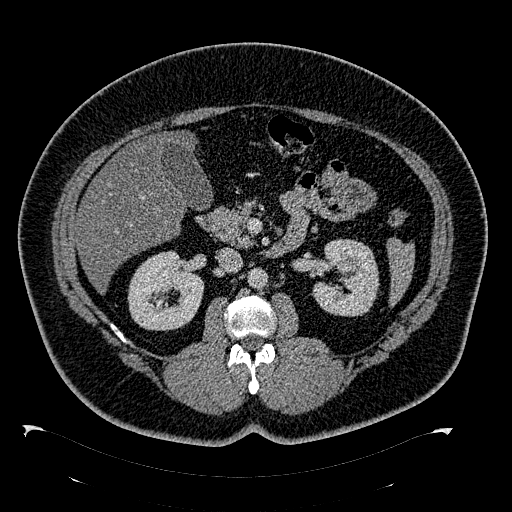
Axial slice of a venous-phase CT, soft-tissue window (W 350, L 50), mean of 3 thin slices.
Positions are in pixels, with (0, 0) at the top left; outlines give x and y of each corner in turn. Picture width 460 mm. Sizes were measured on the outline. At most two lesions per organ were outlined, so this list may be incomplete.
Mass in the left kidney: 2.5 × 2.1 cm; <outline>353 251 360 256 362 261 361 267 358 272 353 274 344 274 337 269 335 260 340 254</outline>.
The mass in the left kidney proved to be renal cell carcinoma of the clear cell type.